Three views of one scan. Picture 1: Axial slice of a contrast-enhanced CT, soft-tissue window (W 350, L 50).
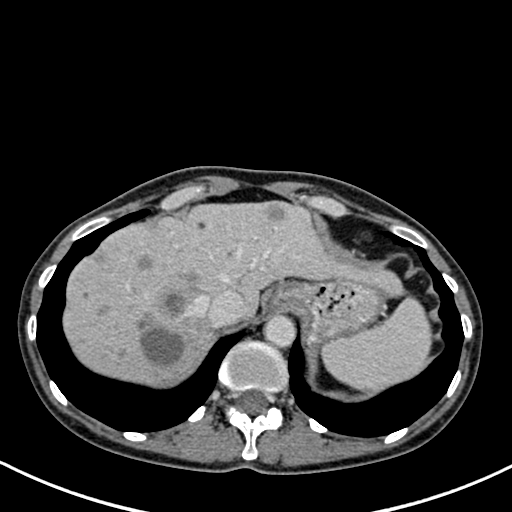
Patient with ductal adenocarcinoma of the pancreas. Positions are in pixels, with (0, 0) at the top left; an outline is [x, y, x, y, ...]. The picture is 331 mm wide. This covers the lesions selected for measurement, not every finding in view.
Measured lesions:
- Hepatic mass (no. 1): 34 × 30 mm, about 25 HU; outline [162, 322, 170, 324, 184, 334, 188, 343, 188, 350, 184, 359, 177, 365, 169, 368, 160, 368, 148, 363, 143, 357, 139, 348, 139, 336, 146, 326, 153, 323]
- Hepatic mass (no. 2): 24 × 22 mm, about 55 HU; outline [171, 285, 183, 286, 190, 294, 190, 303, 188, 309, 177, 318, 169, 318, 159, 312, 156, 306, 156, 300, 159, 291]
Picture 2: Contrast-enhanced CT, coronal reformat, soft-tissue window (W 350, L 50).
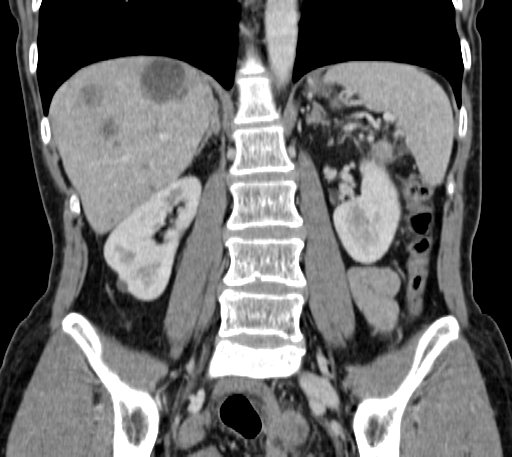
- Hepatic mass (no. 1): 35 mm in long axis, about 20 HU; outline [152, 58, 169, 58, 182, 63, 188, 77, 183, 89, 168, 103, 147, 101, 142, 98, 138, 89, 138, 79, 145, 65]
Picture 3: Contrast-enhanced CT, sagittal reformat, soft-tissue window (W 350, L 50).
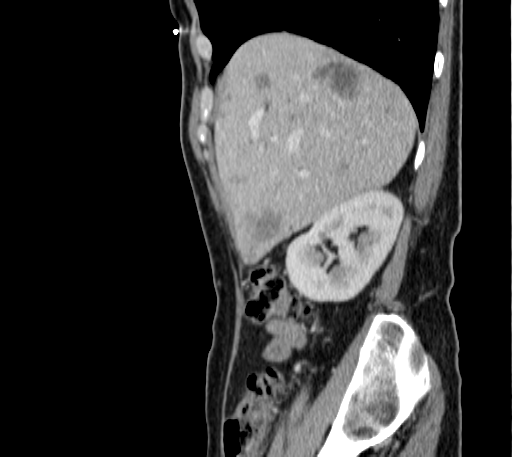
- Hepatic mass (no. 1): 26 mm in long axis, mean 35 HU; outline [344, 63, 346, 65, 355, 65, 360, 70, 359, 72, 360, 77, 363, 79, 362, 87, 359, 91, 359, 94, 357, 95, 360, 98, 356, 100, 355, 101, 347, 101, 346, 99, 340, 99, 332, 94, 331, 90, 329, 89, 328, 82, 326, 80, 327, 76, 334, 71, 335, 67]
Whole hepatic mass (no. 1): 34 × 30 × 30 mm (long axis, short axis, height); volume about 15 mL.